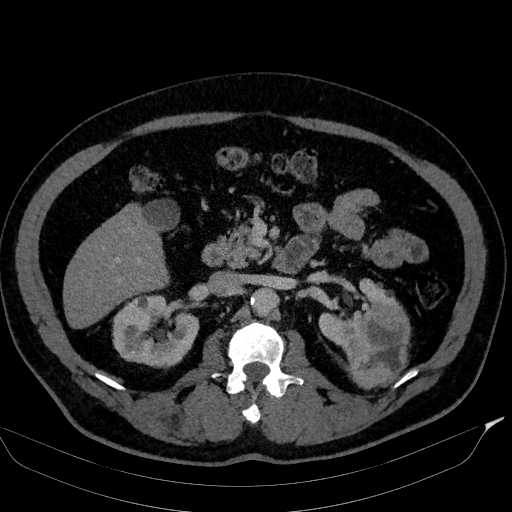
Contrast-enhanced CT (venous phase), axial slice, soft-tissue window (W 400, L 90).
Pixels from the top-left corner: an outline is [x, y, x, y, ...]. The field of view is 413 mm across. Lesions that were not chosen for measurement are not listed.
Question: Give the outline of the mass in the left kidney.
Answer: Outline [392, 297, 399, 304, 409, 325, 406, 359, 400, 372, 390, 382, 376, 387, 362, 387, 351, 374, 340, 330, 354, 311, 364, 313, 378, 298], 7.7 × 5.7 cm, about 55 HU.
Pathology of the mass in the left kidney: clear cell renal cell carcinoma.